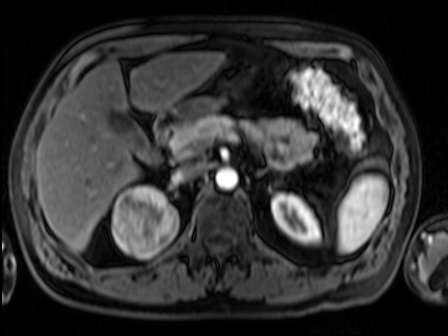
Picture 1: Axial slice of a post-contrast fat-suppressed T1-weighted MRI.
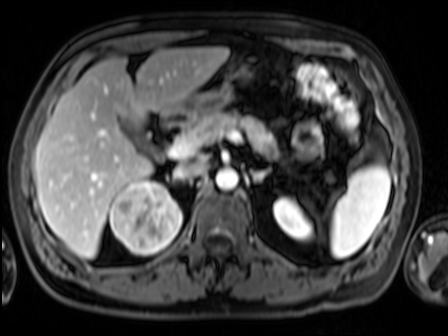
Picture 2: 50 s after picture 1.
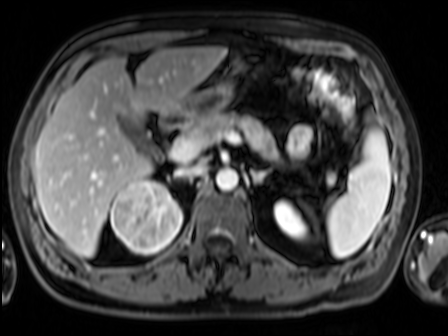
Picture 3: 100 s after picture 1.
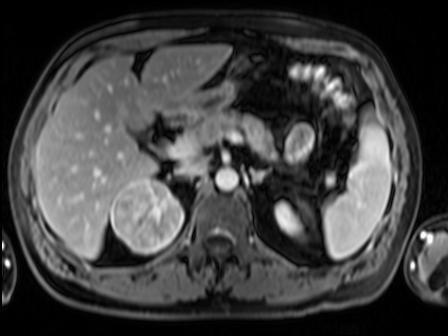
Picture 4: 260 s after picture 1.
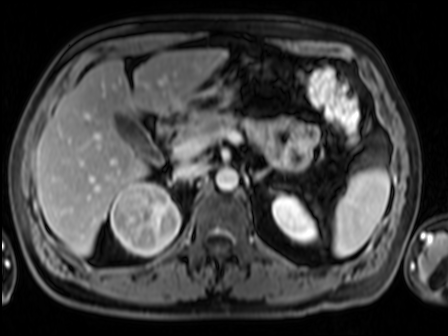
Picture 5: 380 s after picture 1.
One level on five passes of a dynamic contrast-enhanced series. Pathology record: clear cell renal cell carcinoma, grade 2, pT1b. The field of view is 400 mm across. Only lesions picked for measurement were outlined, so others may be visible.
- Mass in the right kidney: 63 mm in long axis
Compared with picture 1, the mass in the right kidney has a signal of 1.4× on picture 2, 1.4× on picture 3, 1.3× on picture 4 and 1.2× on picture 5.